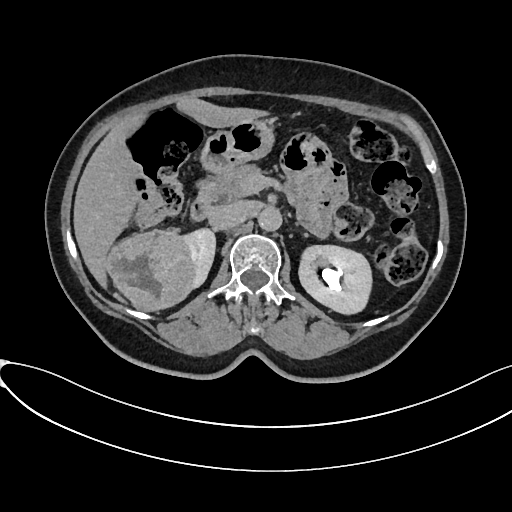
Contrast-enhanced CT (delayed phase), axial slice, soft-tissue window (W 400, L 50).
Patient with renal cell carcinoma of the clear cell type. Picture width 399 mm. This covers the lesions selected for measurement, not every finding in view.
Measured lesion:
- Mass in the right kidney: 72 mm in long axis, averaging 75 HU